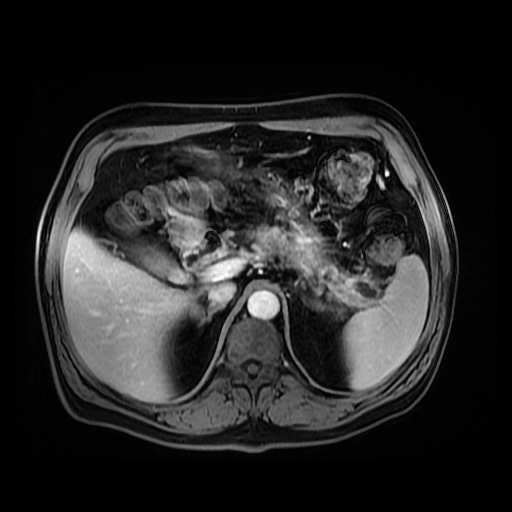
Picture 1: Axial slice of a post-contrast T1-weighted MRI.
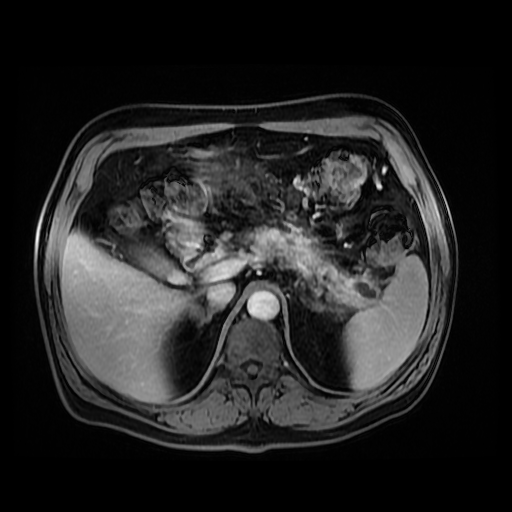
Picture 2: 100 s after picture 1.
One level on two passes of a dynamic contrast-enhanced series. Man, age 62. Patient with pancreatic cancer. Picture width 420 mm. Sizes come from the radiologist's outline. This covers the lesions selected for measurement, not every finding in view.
Mass in the pancreas: 2.0 cm in long axis.